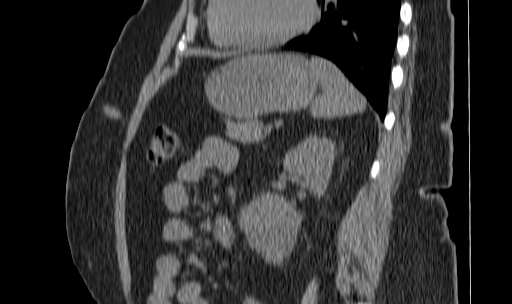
Sagittal reformat of a CT, soft-tissue window (W 400, L 40).
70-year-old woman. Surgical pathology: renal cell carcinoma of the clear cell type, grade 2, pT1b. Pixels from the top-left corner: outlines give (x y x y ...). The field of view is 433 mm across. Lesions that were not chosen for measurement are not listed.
Tumor in the left kidney: 62 × 48 mm, mean 25 HU; outline (261 193 275 193 287 199 293 206 296 240 289 256 278 263 267 262 251 246 240 225 239 218 243 207 251 198).